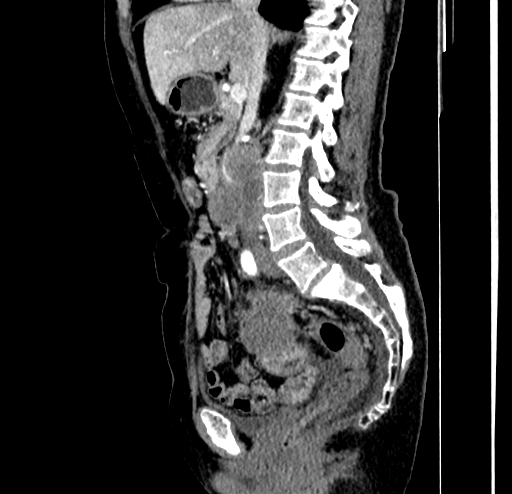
Sagittal reformat of a contrast-enhanced CT, soft-tissue window (W 300, L 70).
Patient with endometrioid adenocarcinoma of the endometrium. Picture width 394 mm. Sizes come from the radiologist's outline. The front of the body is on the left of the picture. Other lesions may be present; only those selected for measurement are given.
Lesions selected for measurement: Retroperitoneal mass: 63 × 41 mm, averaging 60 HU. Mass in the pelvis: 53 × 45 mm, averaging 55 HU.